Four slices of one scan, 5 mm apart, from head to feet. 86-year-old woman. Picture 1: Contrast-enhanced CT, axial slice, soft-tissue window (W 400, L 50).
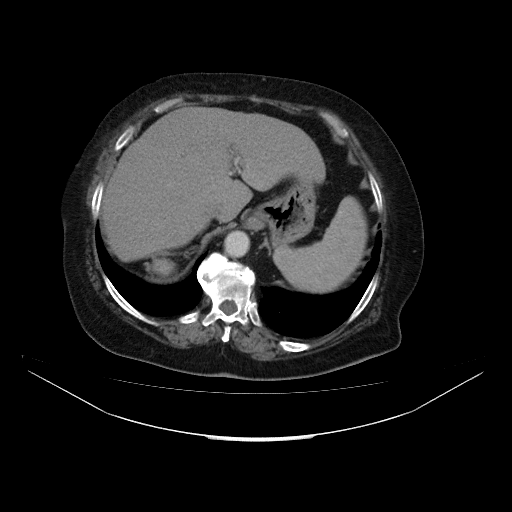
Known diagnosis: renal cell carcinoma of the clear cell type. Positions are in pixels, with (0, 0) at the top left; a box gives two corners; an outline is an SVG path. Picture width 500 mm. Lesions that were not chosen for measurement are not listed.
FINDINGS:
1. The picture shows the edge of the outlined region in the right kidney, 31 × 19 mm; outline M155 257H163L174 263L175 271L170 276H161L147 270L145 264L147 262L151 261Z.
2. The edge of the venous tumor thrombus is seen (11 × 10 mm); box x1=213 y1=206 x2=222 y2=215.
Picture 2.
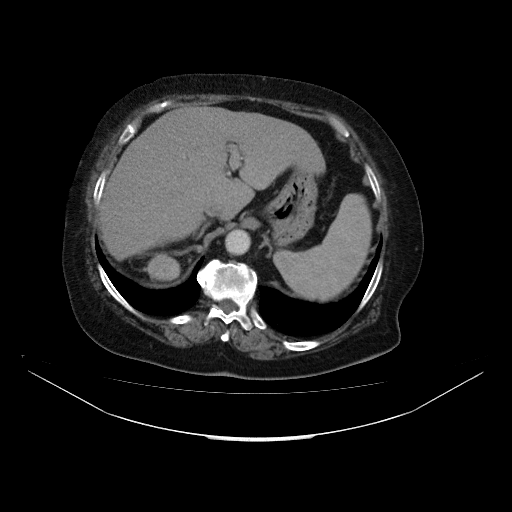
FINDINGS:
1. Edge of the outlined region in the right kidney: 35 × 27 mm; outline M165 254L176 261L179 267V272L177 277L173 280L160 281L153 279L144 268L154 255Z.
2. The edge of the venous tumor thrombus is seen (11 × 8 mm); box x1=208 y1=206 x2=217 y2=214.
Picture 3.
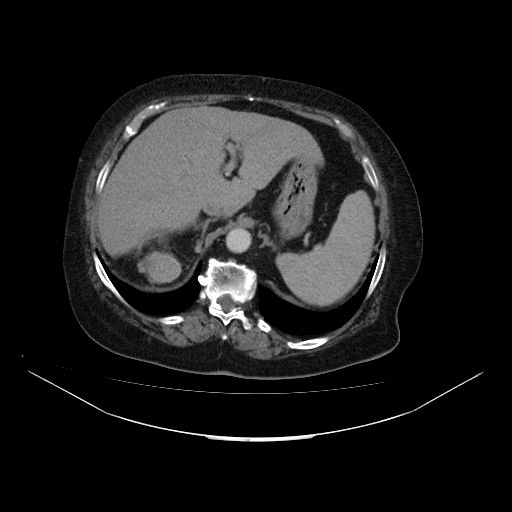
FINDINGS:
1. The picture shows the outer part of the outlined region in the right kidney, 42 × 32 mm; outline M157 250L167 252L175 257L179 264L180 270L173 280L163 283H156L150 280L145 273L140 271L138 264L144 255Z.
2. The picture shows the edge of the venous tumor thrombus, 13 × 8 mm; box x1=205 y1=203 x2=216 y2=214.
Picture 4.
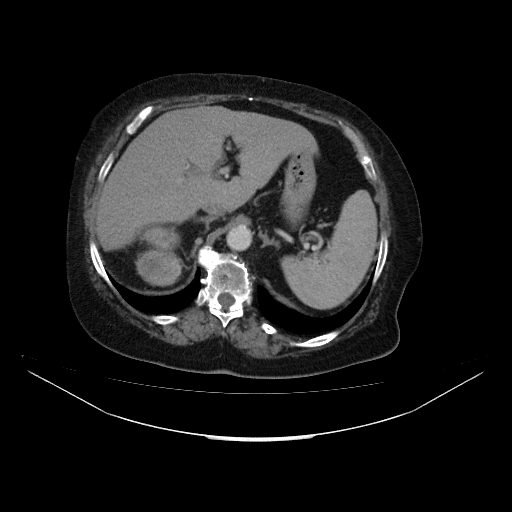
FINDINGS:
1. The outlined region in the right kidney is seen (60 × 44 mm, about 40 HU); outline M156 226L172 229L180 236V241L173 250L179 258L181 272L174 283L162 286L145 281L136 268L138 256L152 247L144 240V232Z.
2. Edge of the venous tumor thrombus: 14 × 8 mm; box x1=204 y1=203 x2=216 y2=213.